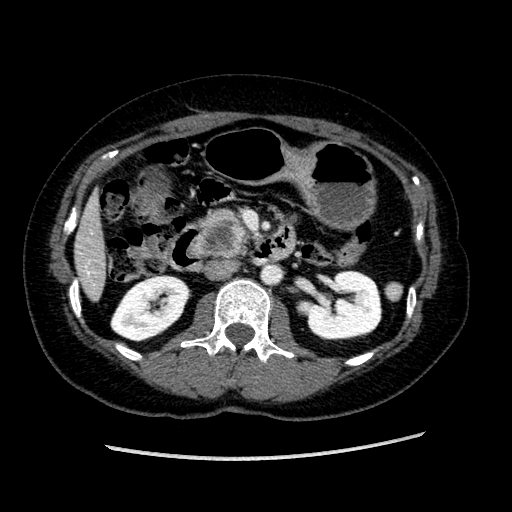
Venous-phase CT, axial slice, soft-tissue window.
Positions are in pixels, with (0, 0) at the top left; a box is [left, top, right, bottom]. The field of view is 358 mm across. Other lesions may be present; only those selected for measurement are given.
Measured lesion: The picture shows a mass in the head of the pancreas, 2.7 × 2.1 cm; box [203, 220, 238, 250].
Pathology of the mass in the head of the pancreas: pancreatic ductal adenocarcinoma.